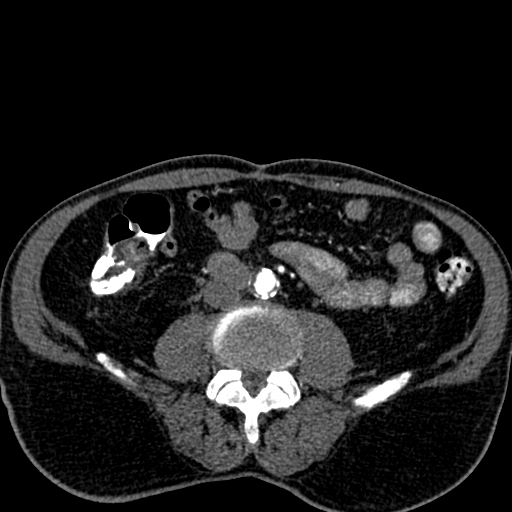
Picture 1: Arterial-phase CT, axial slice, soft-tissue window.
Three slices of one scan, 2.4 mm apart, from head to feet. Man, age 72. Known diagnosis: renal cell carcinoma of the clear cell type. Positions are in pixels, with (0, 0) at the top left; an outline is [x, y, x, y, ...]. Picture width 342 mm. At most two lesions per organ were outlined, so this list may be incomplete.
Measured lesion:
- Para-aortic lymph node: 21 mm in short axis; outline [217, 251, 224, 251, 236, 256, 249, 270, 248, 280, 244, 287, 238, 289, 233, 289, 228, 287, 225, 283, 214, 280, 210, 276, 207, 268, 207, 260, 209, 255]
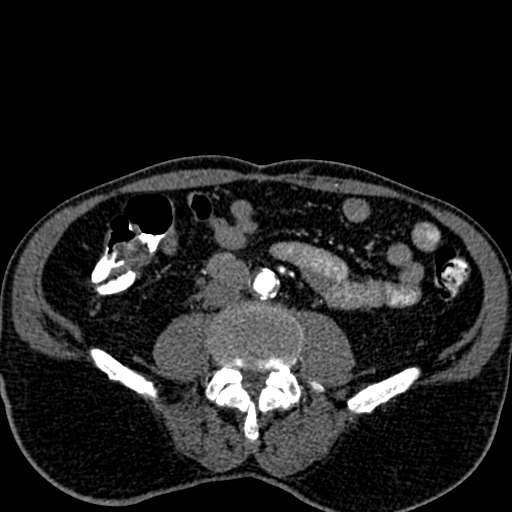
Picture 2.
- Para-aortic lymph node: 30 × 20 mm; outline [218, 252, 228, 252, 231, 253, 235, 258, 244, 262, 247, 268, 248, 276, 245, 283, 240, 285, 234, 285, 226, 279, 213, 277, 208, 272, 207, 268, 208, 260, 214, 254]
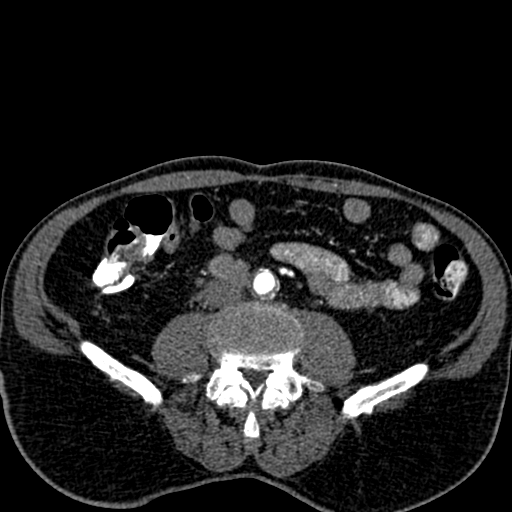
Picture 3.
- Para-aortic lymph node: 17 mm in short axis; outline [226, 254, 235, 260, 239, 259, 242, 260, 248, 268, 249, 275, 247, 282, 244, 285, 239, 285, 215, 275, 209, 267, 211, 258, 216, 255]